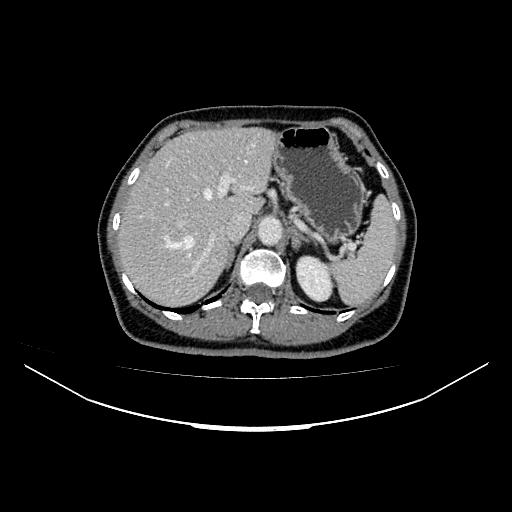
Picture 1: Venous-phase CT, axial slice, soft-tissue window (W 350, L 50), mean of 3 thin slices.
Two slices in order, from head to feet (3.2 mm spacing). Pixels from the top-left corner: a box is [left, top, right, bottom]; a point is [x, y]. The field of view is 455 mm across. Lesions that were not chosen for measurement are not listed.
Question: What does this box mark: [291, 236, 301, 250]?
Answer: Left adrenal lesion, 14 × 10 mm.
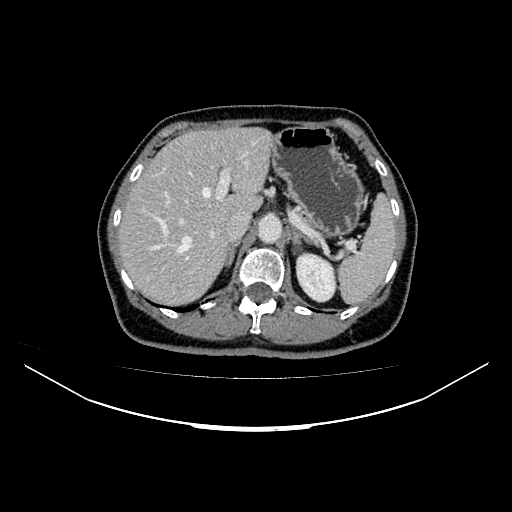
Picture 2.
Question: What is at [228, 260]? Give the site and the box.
Answer: Outer part of the right adrenal gland, 12 × 4 mm; box [225, 252, 232, 264].
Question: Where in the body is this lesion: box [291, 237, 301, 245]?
Answer: Edge of the left adrenal lesion, 10 mm in long axis.
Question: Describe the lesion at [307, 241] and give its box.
Answer: Outer part of the retroperitoneal lymph node, 9 × 3 mm; box [303, 237, 311, 244].